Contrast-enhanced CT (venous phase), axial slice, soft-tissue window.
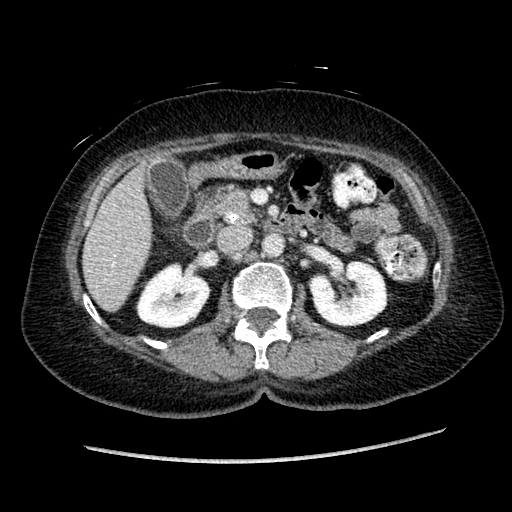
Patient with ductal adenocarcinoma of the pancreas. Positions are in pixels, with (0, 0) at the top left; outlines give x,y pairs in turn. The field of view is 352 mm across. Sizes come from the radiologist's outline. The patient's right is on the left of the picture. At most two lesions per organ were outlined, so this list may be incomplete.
Measured lesion: The picture shows a mass in the head of the pancreas, 27 × 19 mm; outline (238,189,245,191,248,196,249,208,255,217,254,222,242,223,237,214,222,212,222,200,228,193).